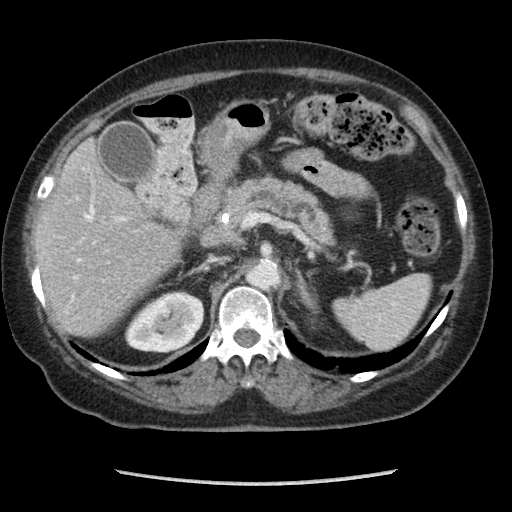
Picture 1: Contrast-enhanced CT, axial slice, soft-tissue window (W 400, L 40).
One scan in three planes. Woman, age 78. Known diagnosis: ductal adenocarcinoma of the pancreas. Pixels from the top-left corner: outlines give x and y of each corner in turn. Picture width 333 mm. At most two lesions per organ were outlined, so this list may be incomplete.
The picture shows a perihepatic lymph node (no. 1), 21 × 13 mm; <outline>209 226 223 227 230 234 228 240 209 247 201 245 200 242 200 237 202 233</outline>. The picture shows the outer part of the perihepatic lymph node (no. 2), 7 mm in short axis; <outline>236 235 240 236 246 244 245 247 242 248 234 246 233 239</outline>. Outlined region along the pancreatic duct: 56 mm in long axis; <outline>260 185 301 197 315 207 320 230 315 232 309 229 305 213 287 217 270 203 246 204 243 193 249 187</outline>.
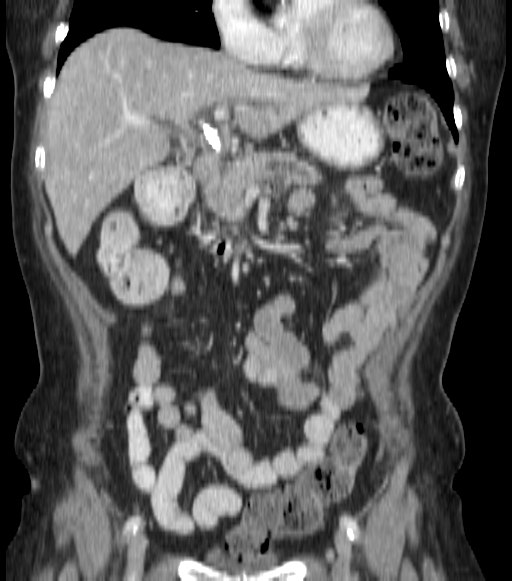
Picture 2: Coronal reformat of a contrast-enhanced CT, soft-tissue window.
The outlined region along the pancreatic duct is seen (43 mm in long axis); <outline>267 157 278 157 306 166 311 172 306 179 285 181 289 187 283 192 268 183 265 171 259 170 254 174 245 172 255 169 258 162</outline>.
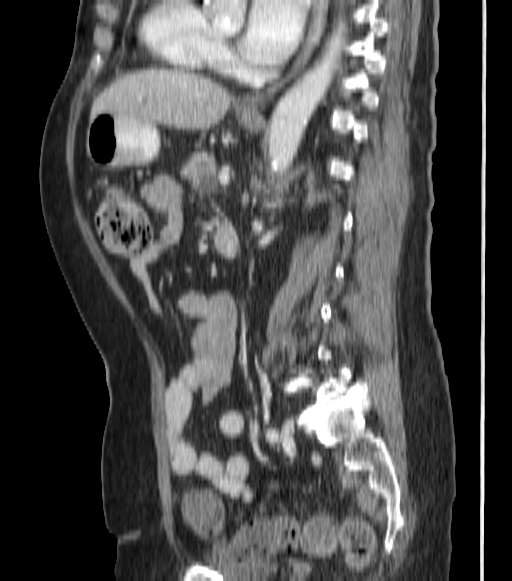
Picture 3: Sagittal reformat of a contrast-enhanced CT, soft-tissue window (W 400, L 40).
Outlined region along the pancreatic duct: 26 × 13 mm; <outline>195 157 202 157 208 161 210 168 215 176 217 187 210 193 204 192 198 181 193 178 191 173 194 165 193 158</outline>.
Over the whole scan the outlined region along the pancreatic duct measures 56 × 16 × 27 mm (long axis, short axis, height), about 8.4 mL.